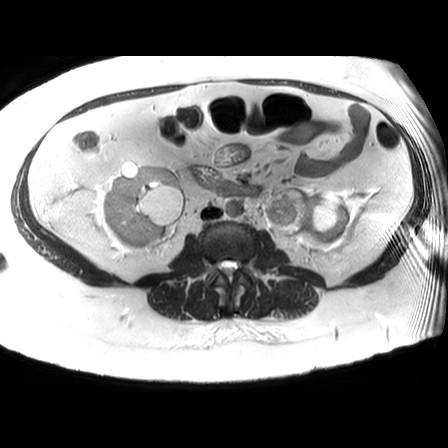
Picture 1: T2-weighted MRI, axial slice.
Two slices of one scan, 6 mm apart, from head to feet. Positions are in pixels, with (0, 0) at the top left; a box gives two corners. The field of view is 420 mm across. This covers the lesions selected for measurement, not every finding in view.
FINDINGS: Mass in the left kidney: 47 × 36 mm; box x1=267 y1=188 x2=306 y2=234.
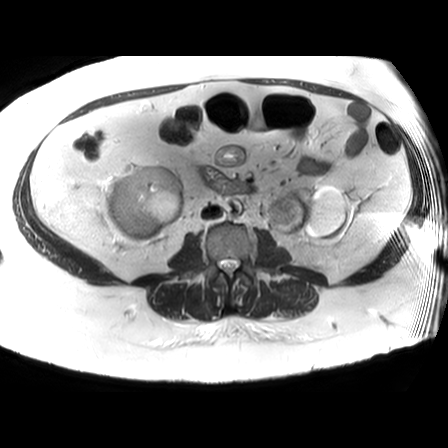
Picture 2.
FINDINGS: A mass in the left kidney is seen (38 mm in long axis); box x1=268 y1=192 x2=304 y2=231.
IMPRESSION: Pathology of the mass in the left kidney: clear cell RCC.